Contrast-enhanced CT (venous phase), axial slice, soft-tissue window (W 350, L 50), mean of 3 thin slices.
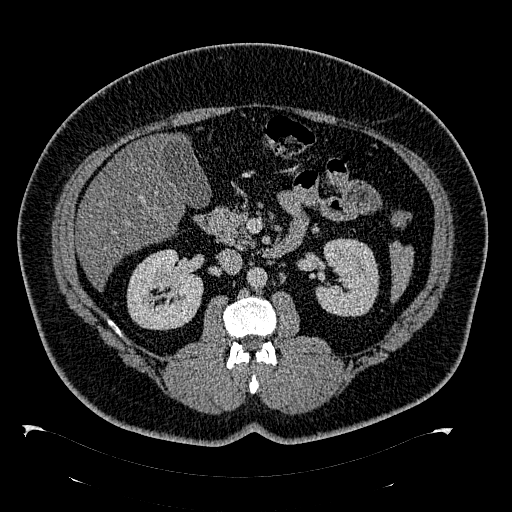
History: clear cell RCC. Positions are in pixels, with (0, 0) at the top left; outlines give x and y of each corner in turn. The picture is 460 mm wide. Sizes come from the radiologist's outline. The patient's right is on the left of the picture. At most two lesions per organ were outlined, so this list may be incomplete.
A tumor in the left kidney is seen (3.0 × 2.4 cm); <outline>342 251 356 252 359 253 363 259 364 263 363 269 359 275 354 277 342 276 339 275 333 267 332 261 333 257 337 253</outline>.